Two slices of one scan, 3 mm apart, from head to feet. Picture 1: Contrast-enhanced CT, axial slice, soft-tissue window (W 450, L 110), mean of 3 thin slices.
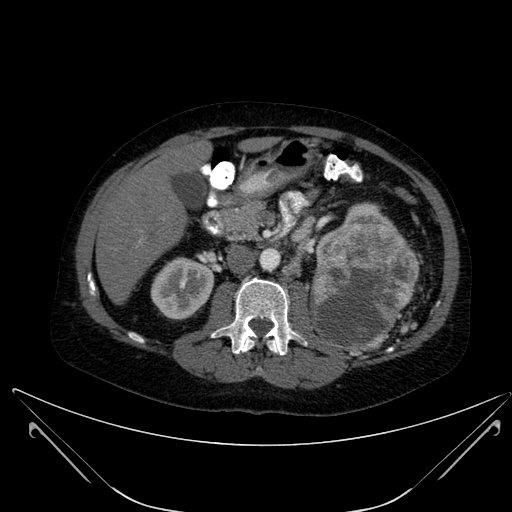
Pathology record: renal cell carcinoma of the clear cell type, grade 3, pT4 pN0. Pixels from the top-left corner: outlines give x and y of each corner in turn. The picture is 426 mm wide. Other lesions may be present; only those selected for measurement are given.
FINDINGS: Left renal mass: 11.2 cm in long axis, averaging 65 HU; <outline>361 222 385 224 397 230 417 261 418 272 411 296 378 347 367 350 333 347 318 337 311 320 309 299 317 264 344 225</outline>.
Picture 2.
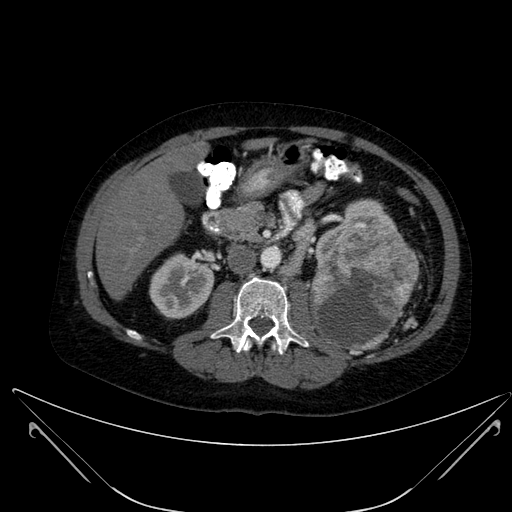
FINDINGS: The picture shows a left renal mass, 11.0 cm in long axis, averaging 65 HU; <outline>356 223 381 224 397 230 413 253 418 269 408 299 382 341 372 347 346 348 330 344 319 337 311 317 310 292 318 263 342 231</outline>.